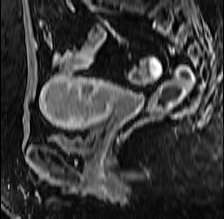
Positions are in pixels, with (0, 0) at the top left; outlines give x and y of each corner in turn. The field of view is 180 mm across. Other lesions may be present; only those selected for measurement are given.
- Tumor-bearing uterus: 76 mm in long axis; <outline>53 75 96 77 128 92 133 101 130 104 114 105 103 121 86 128 56 126 46 118 39 102 42 88</outline>
Pathology of the tumor in the uterus: endometrioid adenocarcinoma of the endometrium.
Sagittal reformat of a post-contrast fat-suppressed T1-weighted MRI.